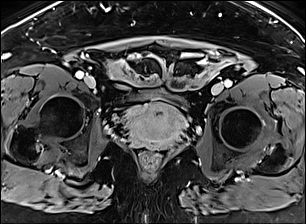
TECHNIQUE: Axial slice of a post-contrast fat-suppressed T1-weighted MRI.
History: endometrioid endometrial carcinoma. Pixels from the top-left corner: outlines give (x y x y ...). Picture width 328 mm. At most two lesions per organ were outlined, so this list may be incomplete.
FINDINGS: The edge of the tumor in the uterus is seen (30 × 27 mm); outline (155 104 159 104 165 107 169 116 167 126 160 130 150 129 145 122 145 115 148 109).